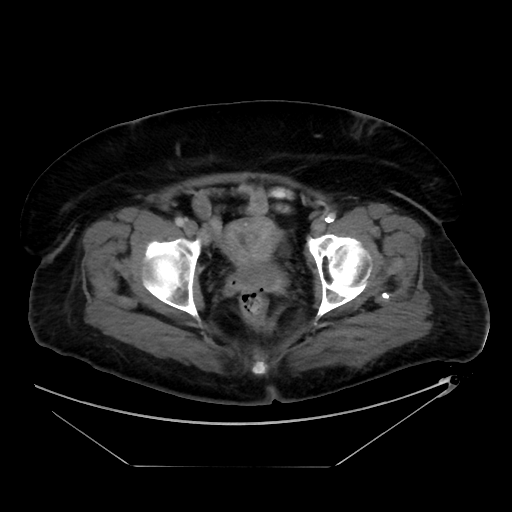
Picture 1: Contrast-enhanced CT, axial slice, soft-tissue window (W 450, L 110).
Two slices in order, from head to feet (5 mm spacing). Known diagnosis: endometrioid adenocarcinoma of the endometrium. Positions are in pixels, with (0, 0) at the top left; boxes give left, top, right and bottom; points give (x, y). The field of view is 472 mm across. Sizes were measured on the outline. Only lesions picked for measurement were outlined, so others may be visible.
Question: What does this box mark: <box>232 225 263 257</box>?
Answer: Region outlined for the tumor in the uterus, 3.1 × 3.0 cm, mean 85 HU.
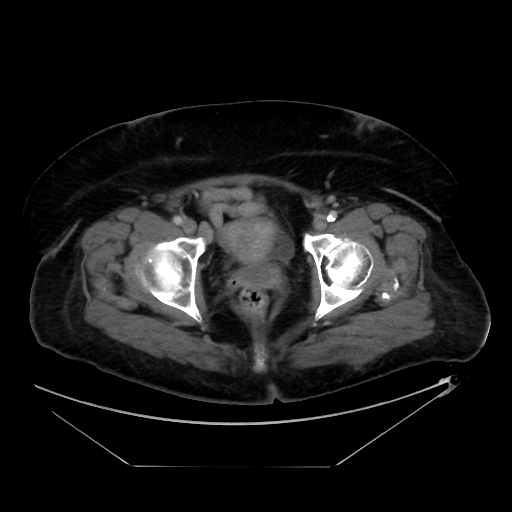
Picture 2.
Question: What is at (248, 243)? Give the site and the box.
Answer: Region outlined for the tumor in the uterus, 2.9 × 2.8 cm, mean 95 HU; <box>232 224 262 254</box>.